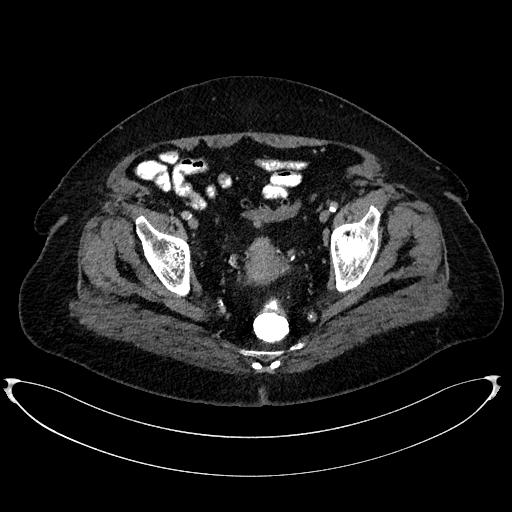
Picture 1: Axial slice of a venous-phase CT, soft-tissue window (W 360, L 60).
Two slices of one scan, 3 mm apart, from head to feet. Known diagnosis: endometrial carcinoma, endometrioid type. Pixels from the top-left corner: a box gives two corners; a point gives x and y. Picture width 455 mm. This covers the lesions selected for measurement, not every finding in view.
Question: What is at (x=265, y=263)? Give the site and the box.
Answer: Uterus (wall and tumor together), 42 × 31 mm; box x1=247 y1=237 x2=281 y2=284.
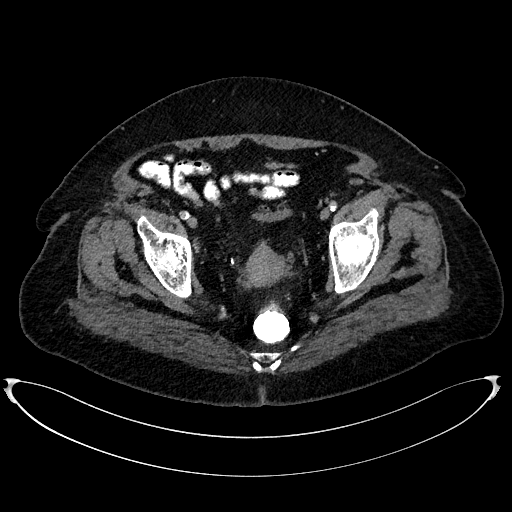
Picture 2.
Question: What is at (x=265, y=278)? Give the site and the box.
Answer: Uterus (wall and tumor together), 38 × 35 mm; box x1=246 y1=244 x2=284 y2=286.